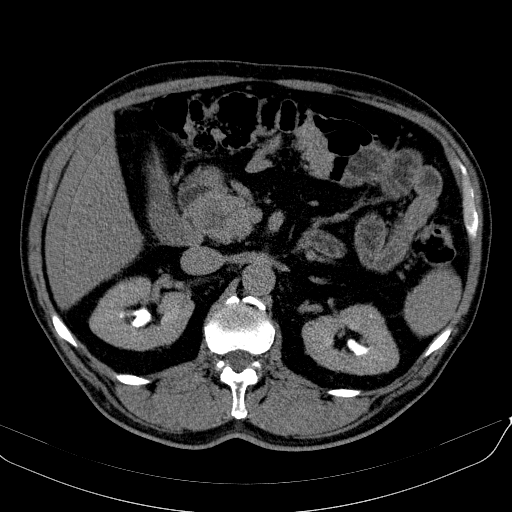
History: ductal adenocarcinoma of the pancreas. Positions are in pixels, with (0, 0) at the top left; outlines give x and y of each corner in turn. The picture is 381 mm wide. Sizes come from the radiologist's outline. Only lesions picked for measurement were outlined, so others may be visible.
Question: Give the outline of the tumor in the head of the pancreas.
Answer: <outline>208 209 214 209 223 213 226 219 225 229 218 231 208 232 203 225 202 211</outline>, 21 × 18 mm.
Axial slice of a CT, soft-tissue window.